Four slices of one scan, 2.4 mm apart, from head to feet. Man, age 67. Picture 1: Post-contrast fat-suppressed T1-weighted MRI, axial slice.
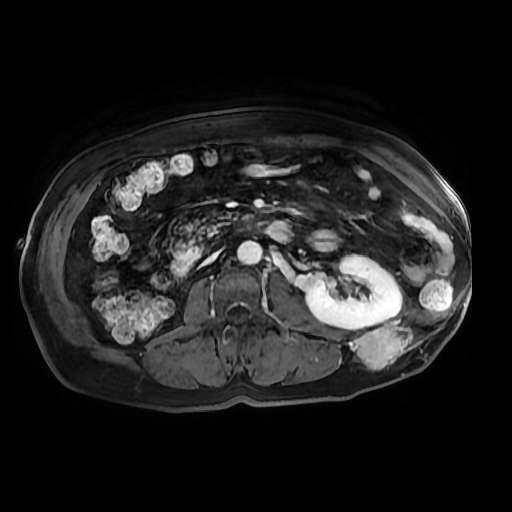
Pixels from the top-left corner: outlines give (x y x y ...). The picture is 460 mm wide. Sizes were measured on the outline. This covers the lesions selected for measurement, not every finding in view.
- Mass in the posterior abdominal wall: 4.2 × 3.5 cm; outline (386 328 401 339 401 350 383 367 374 369 367 366 357 354 356 340 371 331)
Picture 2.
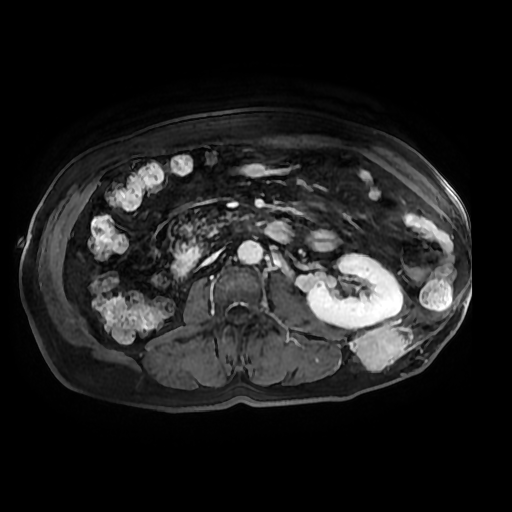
- Mass in the posterior abdominal wall: 4.6 cm in long axis; outline (389 326 402 337 402 355 380 370 369 369 357 354 354 340 374 329)
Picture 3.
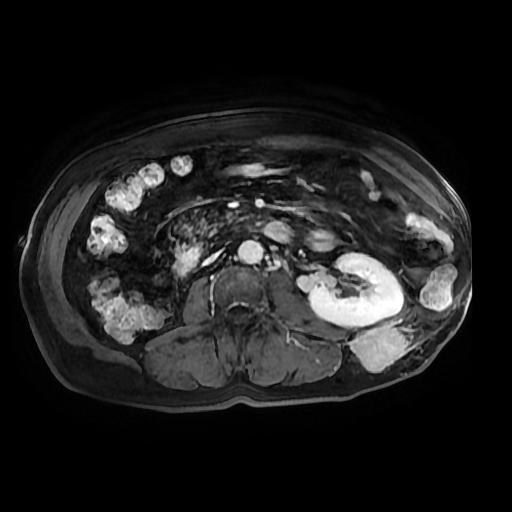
- Mass in the posterior abdominal wall: 5.1 × 4.0 cm; outline (390 324 404 337 403 353 379 372 369 371 351 351 349 342 372 329)
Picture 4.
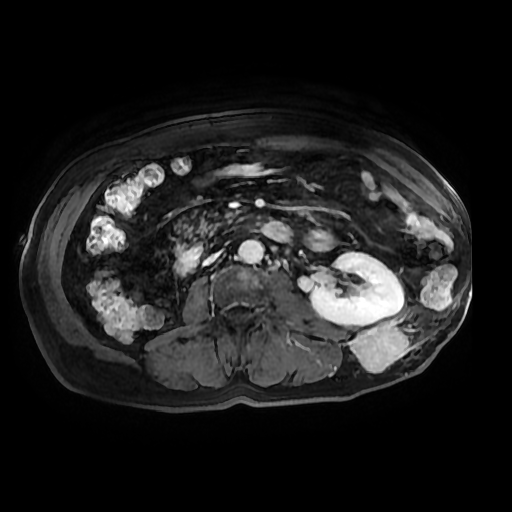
- Mass in the posterior abdominal wall: 5.4 × 4.0 cm; outline (393 323 407 337 407 350 381 371 371 372 362 366 349 343 373 328)